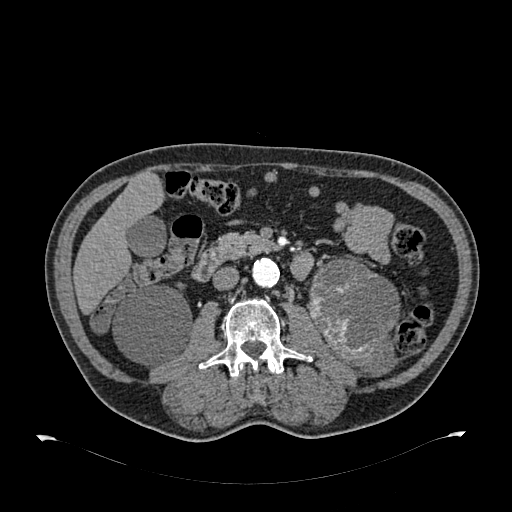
Picture 1: Axial slice of an arterial-phase CT, soft-tissue window (W 400, L 40). 458 mm wide.
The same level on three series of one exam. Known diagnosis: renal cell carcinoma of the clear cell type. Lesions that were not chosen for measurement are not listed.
- Tumor in the left kidney: 10.5 × 8.0 cm, about 30 HU
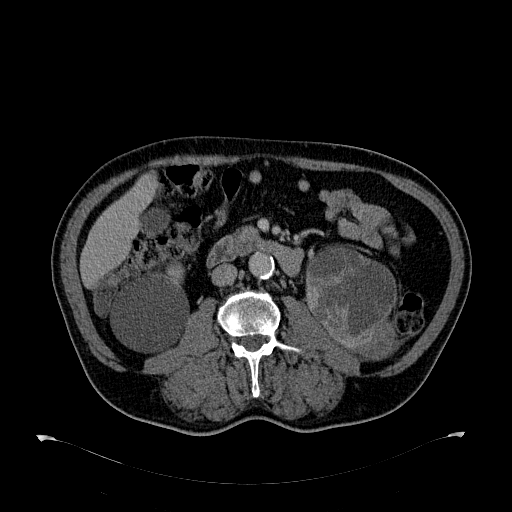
Picture 2: Axial slice of a contrast-enhanced CT (venous phase), soft-tissue window (W 400, L 90), mean of 3 thin slices. 458 mm wide.
- Tumor in the left kidney: 10.9 × 7.8 cm, about 30 HU
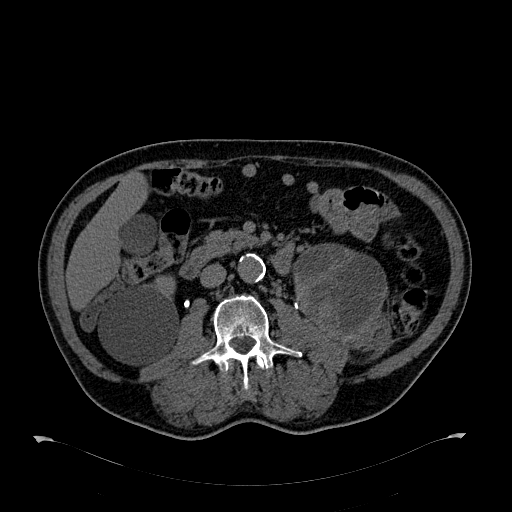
Picture 3: Axial slice of a contrast-enhanced CT (delayed phase), soft-tissue window (W 450, L 110), mean of 3 thin slices. 455 mm wide.
- Tumor in the left kidney: 10.6 × 7.8 cm, averaging 25 HU
Mean attenuation of the tumor in the left kidney: 30 HU on picture 1 (arterial phase), 30 HU on picture 2 (venous phase) and 25 HU on picture 3 (delayed phase).